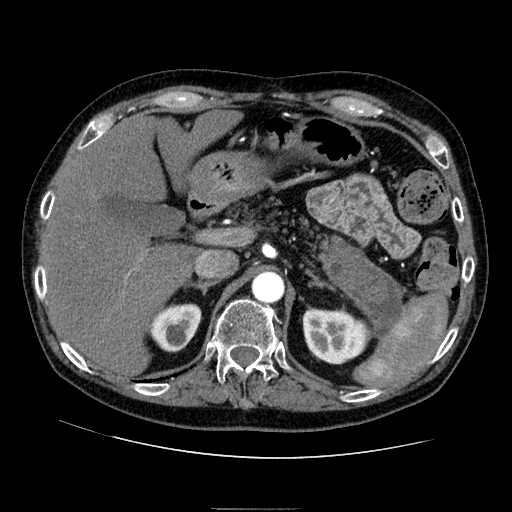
Picture 1: Axial slice of an arterial-phase CT, soft-tissue window (W 360, L 60).
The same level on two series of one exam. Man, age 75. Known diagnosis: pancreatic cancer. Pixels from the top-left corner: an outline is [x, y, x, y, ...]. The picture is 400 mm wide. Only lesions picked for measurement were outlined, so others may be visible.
Pancreatic mass: 85 × 37 mm, averaging 35 HU; outline [332, 237, 342, 238, 393, 278, 401, 293, 401, 308, 397, 320, 390, 326, 384, 329, 374, 328, 363, 312, 325, 274, 319, 258, 323, 241].
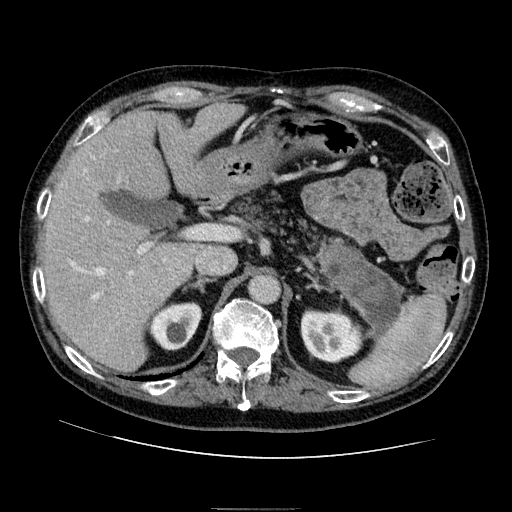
Picture 2: Contrast-enhanced CT (venous phase), axial slice, soft-tissue window (W 360, L 60).
Pancreatic mass: 79 × 36 mm, mean 40 HU; outline [338, 244, 354, 248, 399, 285, 400, 307, 390, 326, 381, 329, 372, 327, 359, 306, 331, 285, 319, 263, 325, 247].
The pancreatic mass measures 35 HU on picture 1 (arterial phase) and 40 HU on picture 2 (venous phase).